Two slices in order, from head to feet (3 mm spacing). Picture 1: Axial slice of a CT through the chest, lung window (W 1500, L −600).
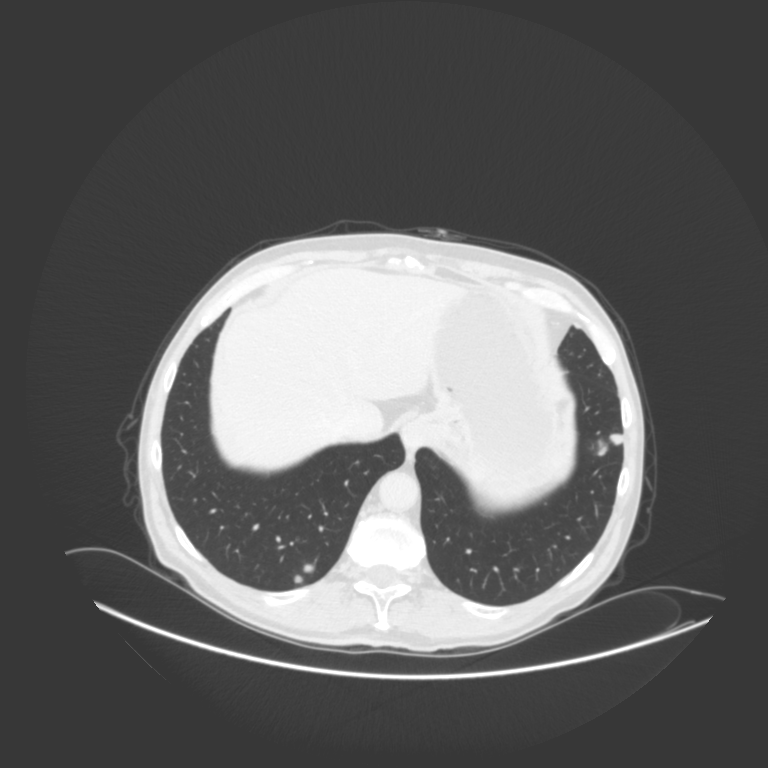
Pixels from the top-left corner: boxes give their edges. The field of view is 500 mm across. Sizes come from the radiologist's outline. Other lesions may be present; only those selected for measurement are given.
A left pulmonary lesion is seen (1.1 × 0.7 cm); box (left=597, top=439, right=607, bottom=455).
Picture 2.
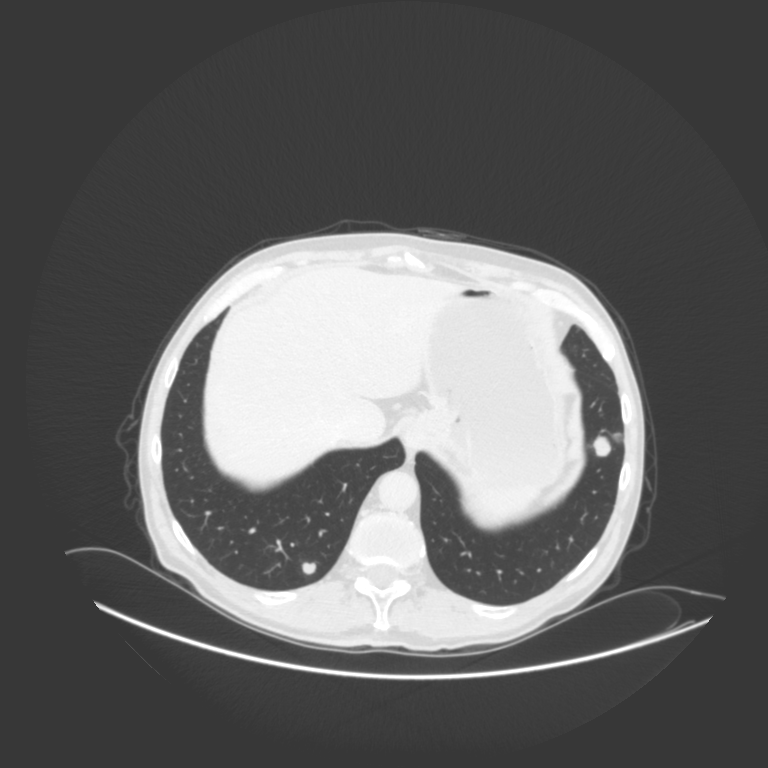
Left pulmonary lesion: 1.4 × 1.1 cm; box (left=594, top=436, right=610, bottom=455).